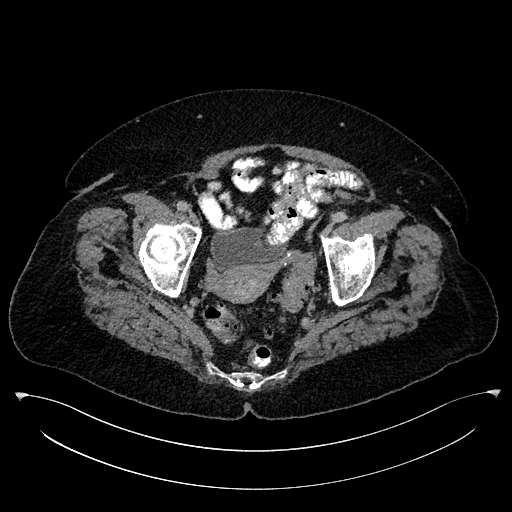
Axial slice of a contrast-enhanced CT (venous phase), soft-tissue window (W 350, L 50).
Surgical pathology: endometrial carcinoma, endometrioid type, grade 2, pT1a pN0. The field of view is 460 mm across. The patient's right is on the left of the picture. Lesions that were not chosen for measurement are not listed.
A tumor in the uterus is seen (24 × 9 mm, averaging 60 HU).